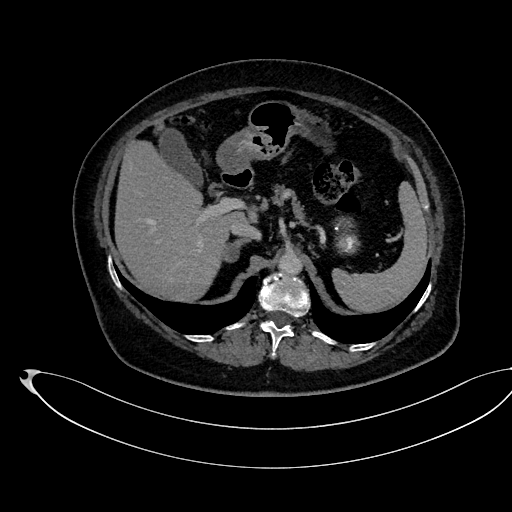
Picture 1: Axial slice of a venous-phase CT, soft-tissue window.
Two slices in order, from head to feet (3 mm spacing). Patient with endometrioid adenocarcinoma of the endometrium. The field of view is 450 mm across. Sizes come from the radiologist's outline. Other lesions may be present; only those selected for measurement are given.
Measured lesion:
- Lesion in the right adrenal gland: 19 × 16 mm
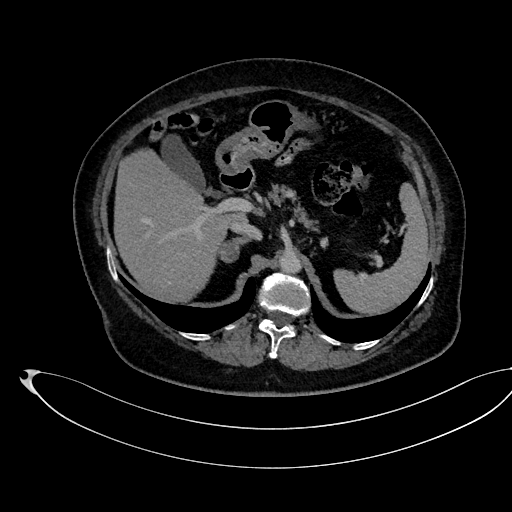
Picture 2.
- Lesion in the right adrenal gland: 22 × 19 mm